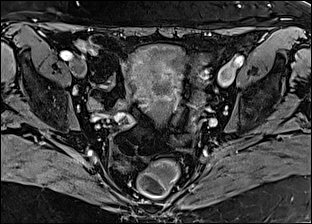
Picture 1: Post-contrast fat-suppressed T1-weighted MRI, axial slice.
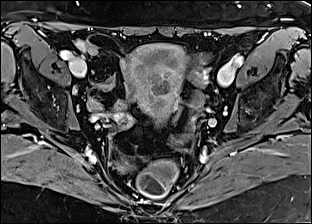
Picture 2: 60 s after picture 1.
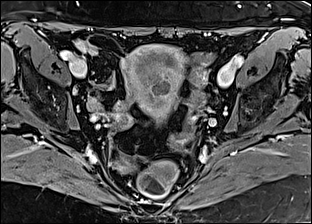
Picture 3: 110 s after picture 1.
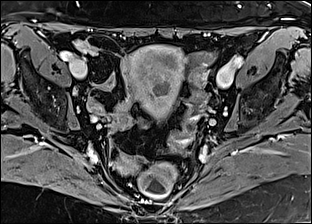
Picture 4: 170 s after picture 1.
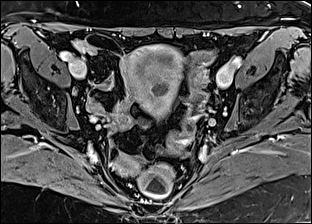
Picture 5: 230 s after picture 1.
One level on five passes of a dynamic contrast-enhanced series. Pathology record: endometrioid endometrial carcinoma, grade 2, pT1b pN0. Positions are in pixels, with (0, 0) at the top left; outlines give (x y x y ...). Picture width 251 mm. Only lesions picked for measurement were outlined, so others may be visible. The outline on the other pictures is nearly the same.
[{"finding": "uterus with the tumor inside it", "details": "6.0 × 4.7 cm", "outline": "(166 46 177 49 183 61 180 81 165 116 159 119 152 118 141 106 129 83 126 61 133 51 142 47)"}]